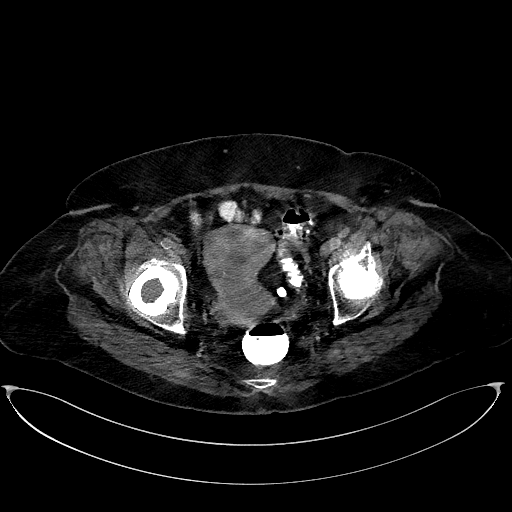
Picture 1: Axial slice of a venous-phase CT, soft-tissue window (W 400, L 90).
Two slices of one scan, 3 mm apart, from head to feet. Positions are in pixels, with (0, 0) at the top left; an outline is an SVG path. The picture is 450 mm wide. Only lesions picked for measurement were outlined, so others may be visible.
The picture shows the tumor-bearing uterus, 8.9 × 6.9 cm, averaging 60 HU; outline M229 224H240L262 229L272 236L275 241L274 249L256 276L259 286L273 298V307L268 313L256 318L240 316L227 308L207 277L202 254L204 240L209 231Z.
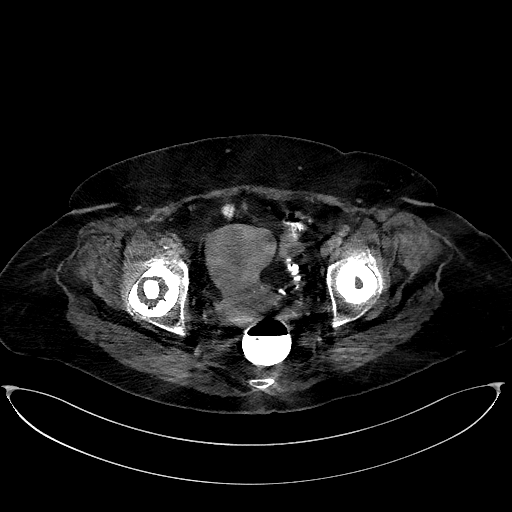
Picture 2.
The tumor-bearing uterus is seen (8.7 × 6.7 cm, mean 50 HU); outline M233 223L261 227L271 233L275 241V250L258 278L275 295L274 304L268 311L259 315L245 312L226 299L214 285L204 248L206 234Z.
Tissue diagnosis of the tumor in the uterus: endometrial carcinoma, endometrioid type.